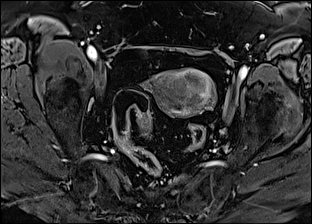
Picture 1: Oblique axial slice of a post-contrast fat-suppressed T1-weighted MRI.
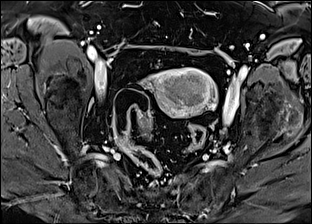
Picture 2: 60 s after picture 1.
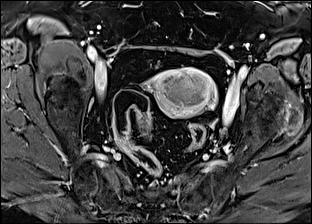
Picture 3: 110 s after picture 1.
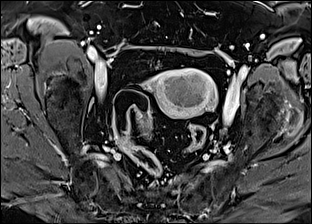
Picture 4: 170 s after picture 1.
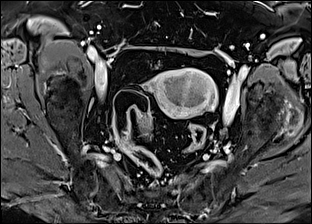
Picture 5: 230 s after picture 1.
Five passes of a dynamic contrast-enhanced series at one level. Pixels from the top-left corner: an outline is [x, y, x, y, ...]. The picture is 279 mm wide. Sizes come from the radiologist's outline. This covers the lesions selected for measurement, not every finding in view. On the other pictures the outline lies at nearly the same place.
[{"finding": "uterus with the tumor inside it", "outline": "[170, 70, 200, 70, 215, 85, 216, 99, 213, 107, 204, 113, 180, 119, 165, 113, 153, 94, 156, 76]"}]
Tissue diagnosis of the uterus with the tumor inside it: endometrioid adenocarcinoma of the endometrium.